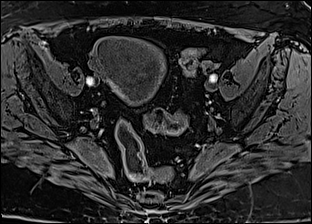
Picture 1: Axial slice of a post-contrast fat-suppressed T1-weighted MRI.
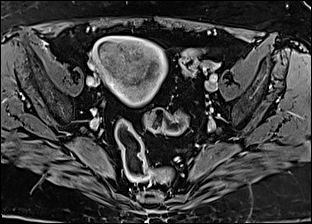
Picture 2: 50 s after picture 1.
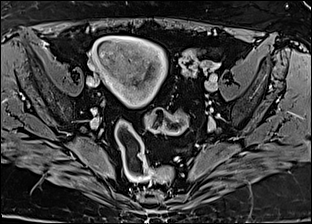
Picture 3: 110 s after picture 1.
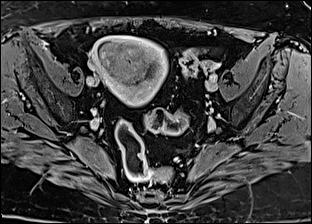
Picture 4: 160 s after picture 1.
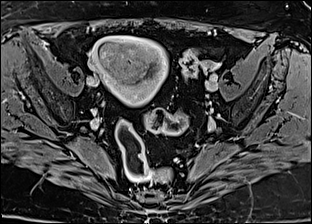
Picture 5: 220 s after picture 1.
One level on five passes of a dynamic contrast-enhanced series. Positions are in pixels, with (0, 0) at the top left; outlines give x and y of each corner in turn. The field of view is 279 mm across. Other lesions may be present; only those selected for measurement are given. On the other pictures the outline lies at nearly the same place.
FINDINGS: Tumor-bearing uterus: 7.2 × 6.3 cm; <outline>112 35 137 36 150 39 164 49 168 69 160 87 147 102 135 107 128 106 104 84 91 54 92 46 101 38</outline>.
Signal of the tumor-bearing uterus, relative to picture 1: 2.2× on picture 2, 2.3× on picture 3, 2.2× on picture 4 and 2.3× on picture 5.
IMPRESSION: The tumor in the uterus proved to be endometrioid adenocarcinoma of the endometrium.